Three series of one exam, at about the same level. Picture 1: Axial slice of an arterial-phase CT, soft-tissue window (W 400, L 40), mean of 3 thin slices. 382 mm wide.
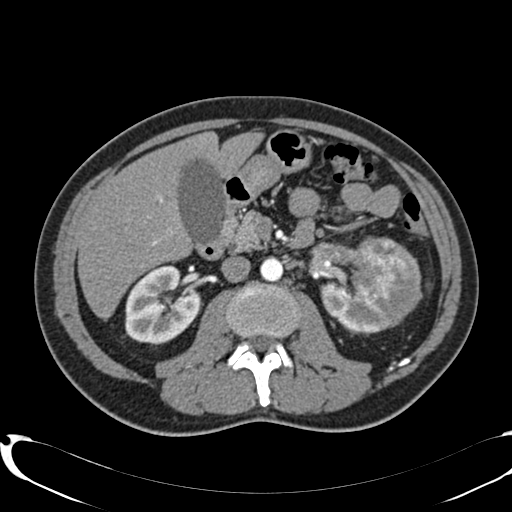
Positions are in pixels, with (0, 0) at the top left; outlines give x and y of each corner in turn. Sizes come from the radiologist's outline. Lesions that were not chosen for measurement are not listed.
[{"finding": "outlined region in the left kidney", "details": "6.7 × 5.0 cm, averaging 75 HU", "outline": "<outline>384 238 402 245 417 265 420 298 397 324 385 320 364 306 355 292 353 261 359 246 367 240</outline>"}]
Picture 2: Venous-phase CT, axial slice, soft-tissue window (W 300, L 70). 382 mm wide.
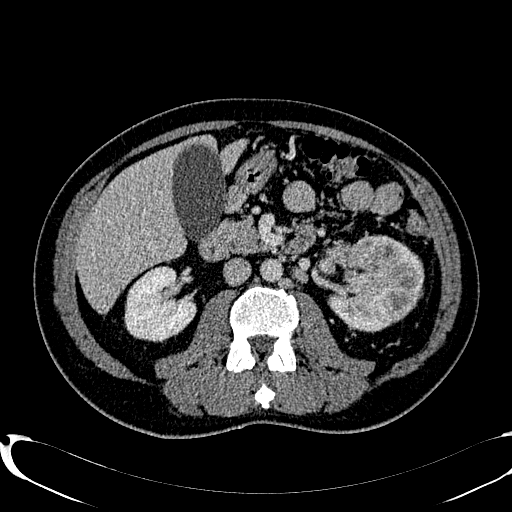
[{"finding": "outlined region in the left kidney", "details": "5.9 cm in long axis, about 95 HU", "outline": "<outline>372 236 392 239 405 247 418 259 423 272 416 294 411 297 390 298 385 309 379 312 370 312 357 302 355 284 364 269 352 266 348 261 352 247 360 240</outline>"}]
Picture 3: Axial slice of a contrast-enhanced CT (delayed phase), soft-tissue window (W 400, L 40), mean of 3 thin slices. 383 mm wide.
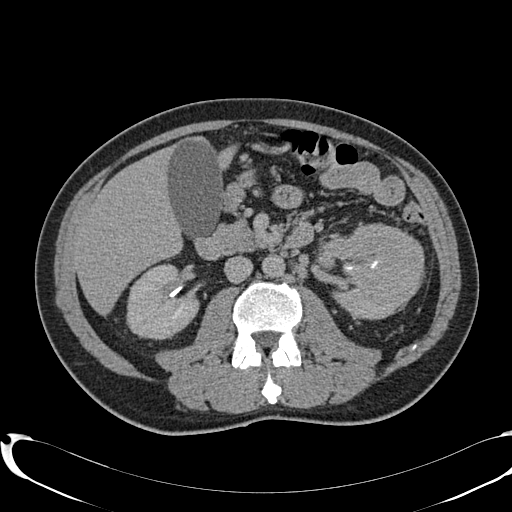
[{"finding": "outlined region in the left kidney", "details": "6.5 × 5.5 cm, averaging 70 HU", "outline": "<outline>369 223 383 223 416 240 423 254 423 270 420 282 409 298 395 304 376 304 364 298 361 288 361 261 352 243 353 234 358 227</outline>"}]
Mean attenuation of the outlined region in the left kidney: 75 HU on picture 1 (arterial phase), 95 HU on picture 2 (venous phase) and 70 HU on picture 3 (delayed phase).